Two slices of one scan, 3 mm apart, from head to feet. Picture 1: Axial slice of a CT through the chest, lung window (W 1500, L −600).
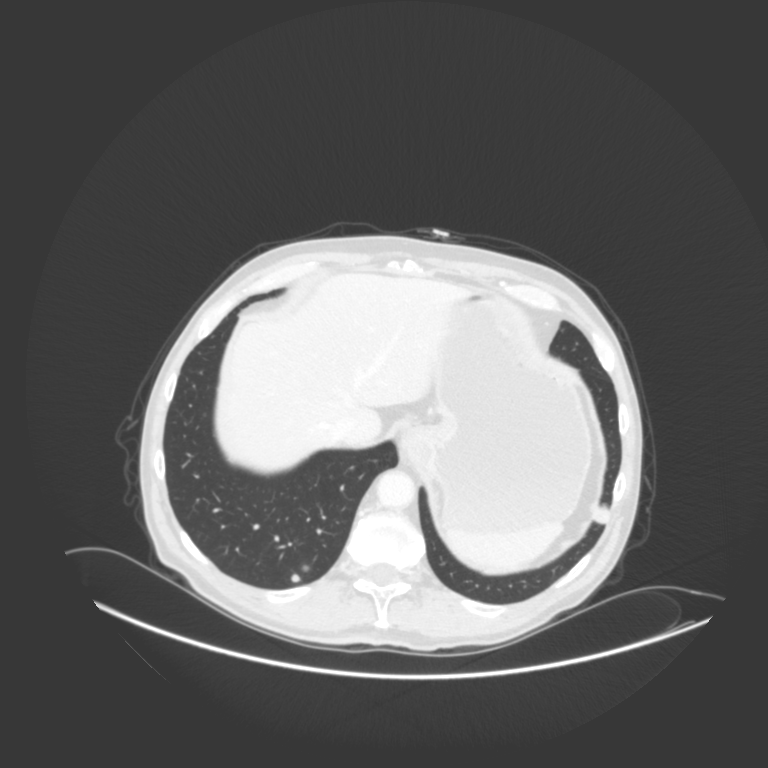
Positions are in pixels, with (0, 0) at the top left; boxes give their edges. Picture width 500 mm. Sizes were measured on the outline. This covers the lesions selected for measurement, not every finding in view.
A left pulmonary lesion is seen (12 mm in long axis); box (left=594, top=505, right=609, bottom=522).
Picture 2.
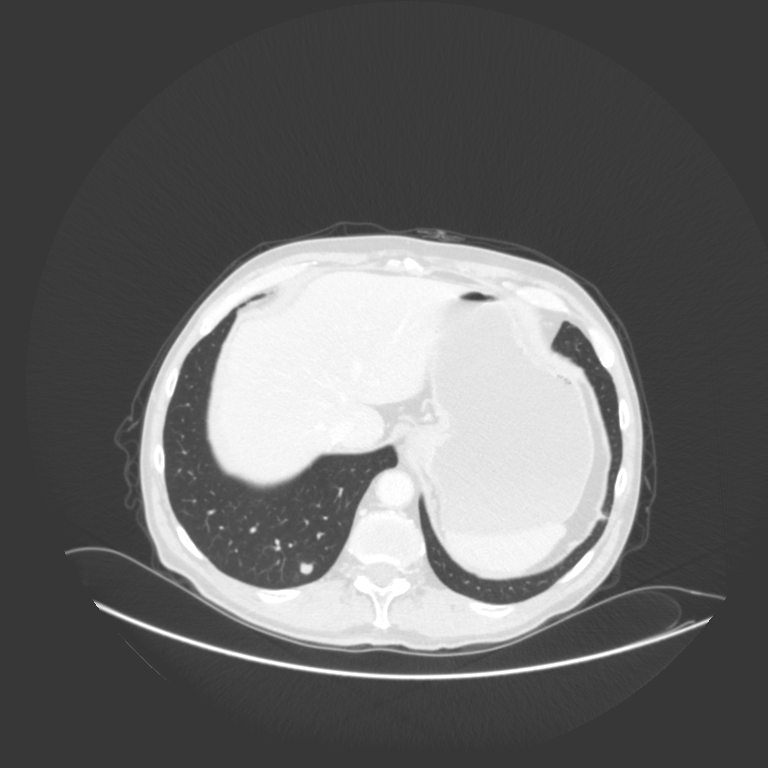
Outer part of the left pulmonary lesion: 4 × 3 mm; box (left=600, top=514, right=604, bottom=518).